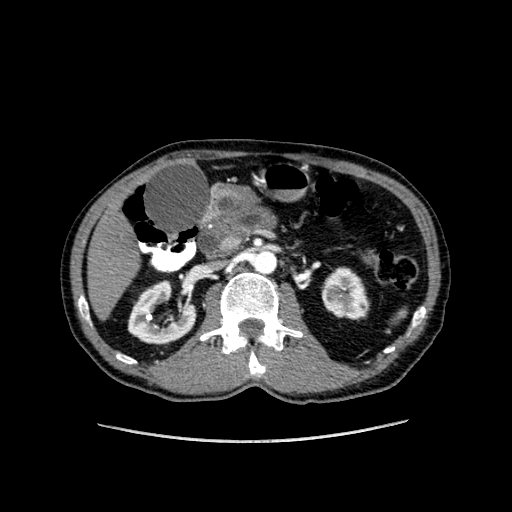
Picture 1: Axial slice of an arterial-phase CT, soft-tissue window (W 350, L 50). 409 mm wide.
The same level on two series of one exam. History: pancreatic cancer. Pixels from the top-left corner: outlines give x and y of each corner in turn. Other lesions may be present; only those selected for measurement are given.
The picture shows a mass in the pancreas, 3.5 × 2.9 cm, mean 35 HU; <outline>225 192 230 192 237 196 249 198 255 203 255 208 236 226 219 223 215 219 214 216 215 208 220 196</outline>.
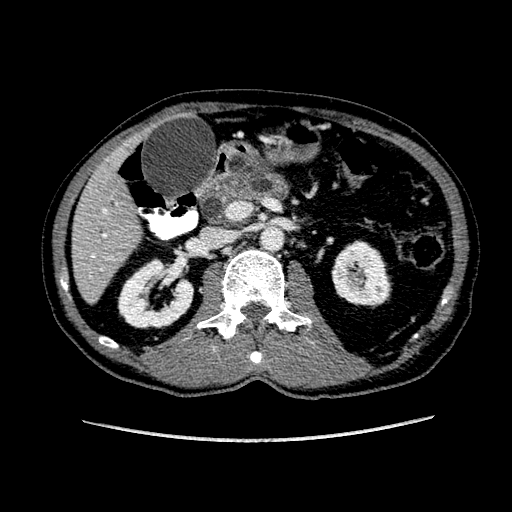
Picture 2: Axial slice of a contrast-enhanced CT (venous phase), soft-tissue window (W 300, L 70). 364 mm wide.
A mass in the pancreas is seen (3.4 × 2.5 cm, mean 40 HU); <outline>236 155 254 158 268 169 254 184 240 189 227 185 222 180 230 159</outline>.
The mass in the pancreas measures 35 HU on picture 1 (arterial phase) and 40 HU on picture 2 (venous phase).